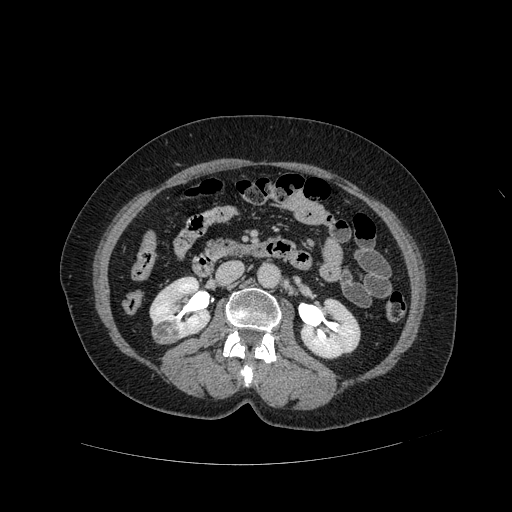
Delayed-phase CT, axial slice, soft-tissue window (W 400, L 50).
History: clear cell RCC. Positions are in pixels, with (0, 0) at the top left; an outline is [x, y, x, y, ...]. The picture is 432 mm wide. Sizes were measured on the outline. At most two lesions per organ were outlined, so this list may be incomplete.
Selected for measurement:
- Lesion in the right kidney: 2.7 × 2.3 cm; outline [176, 318, 180, 327, 180, 335, 177, 341, 170, 343, 160, 343, 155, 341, 152, 334, 153, 325, 163, 319]